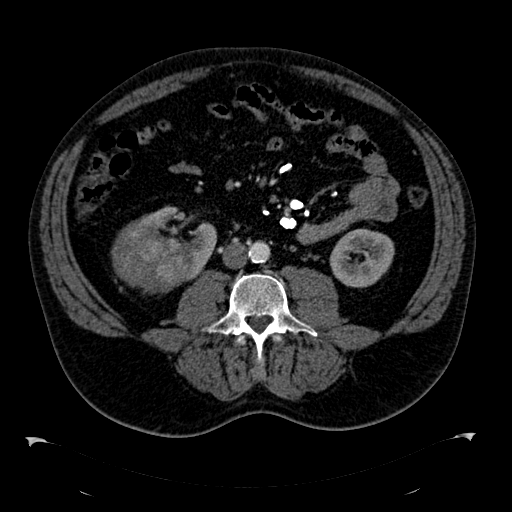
Contrast-enhanced CT, axial slice, soft-tissue window (W 450, L 110), mean of 3 thin slices.
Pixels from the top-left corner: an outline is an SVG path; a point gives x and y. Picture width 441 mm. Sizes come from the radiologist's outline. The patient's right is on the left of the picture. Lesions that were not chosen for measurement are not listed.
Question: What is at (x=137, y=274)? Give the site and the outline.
Answer: Mass in the right kidney, 7.8 cm in long axis; outline M149 219L162 235L194 246L199 253L200 265L191 277L173 287L159 290L140 289L126 283L116 272L112 261L115 241L130 223Z.
Tissue diagnosis of the mass in the right kidney: clear cell RCC.